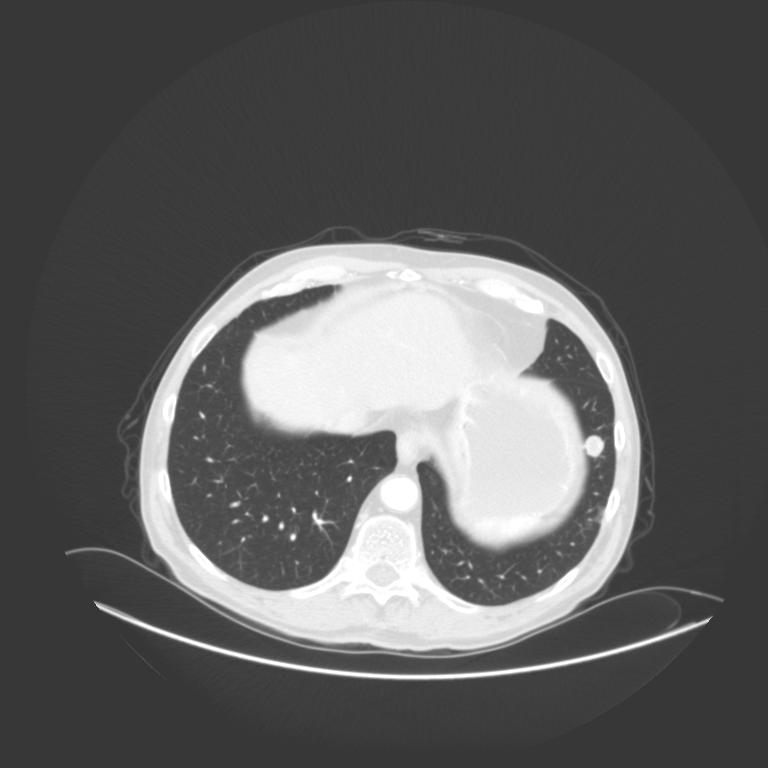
Picture 1: CT, axial slice through the chest, lung window (W 1500, L −600), mean of 3 thin slices.
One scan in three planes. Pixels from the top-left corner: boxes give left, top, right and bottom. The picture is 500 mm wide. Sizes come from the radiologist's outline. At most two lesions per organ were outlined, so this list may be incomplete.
- Lesion in the left lung: 15 × 13 mm; <box>584 435 603 456</box>
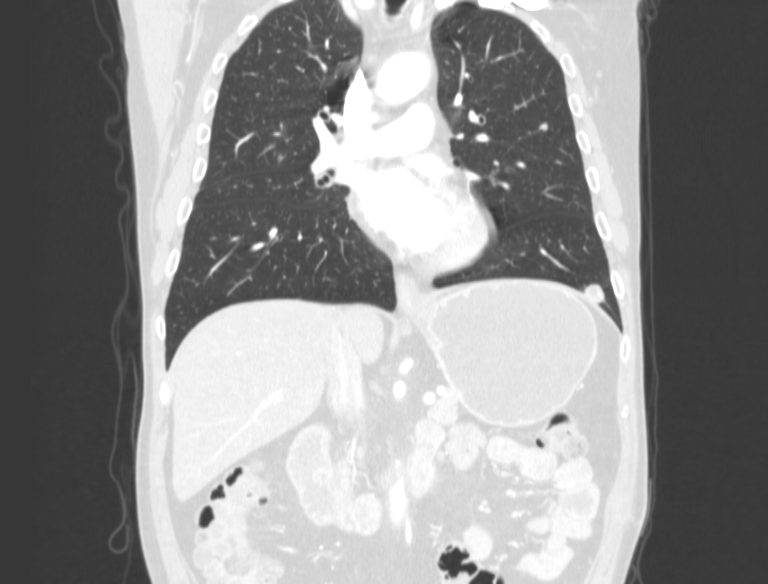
Picture 2: CT, coronal reformat, lung window (W 1500, L −600).
- Lesion in the left lung: 17 × 13 mm; <box>584 283 606 302</box>
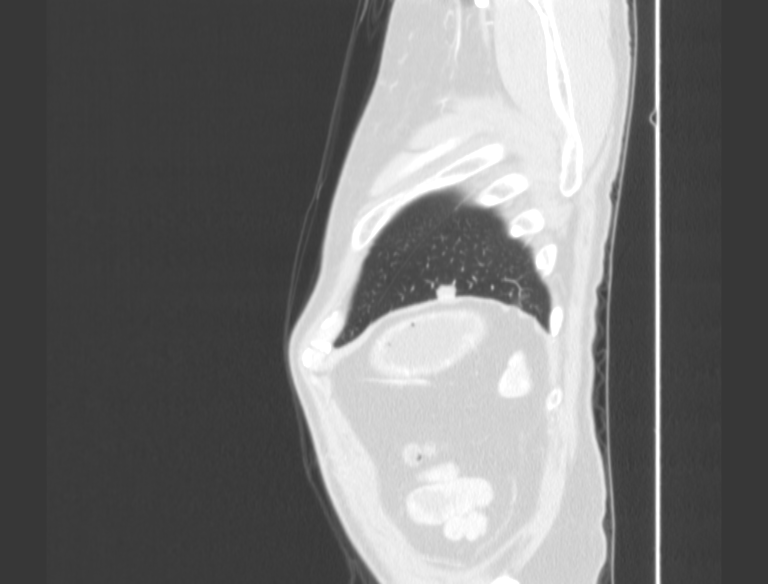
Picture 3: Sagittal reformat of a CT, lung window (W 1500, L −600).
- Lesion in the left lung: 16 × 13 mm; <box>436 283 455 299</box>
Whole lesion in the left lung: 15 × 13 × 13 mm (long axis, short axis, height); volume about 1.3 mL.